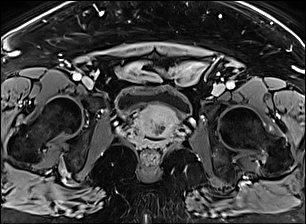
Post-contrast fat-suppressed T1-weighted MRI, axial slice.
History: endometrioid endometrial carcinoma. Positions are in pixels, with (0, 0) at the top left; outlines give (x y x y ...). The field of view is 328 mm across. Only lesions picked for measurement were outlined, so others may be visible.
The outer part of the uterine tumor is seen (29 × 28 mm); outline (156 111 161 111 163 112 169 119 169 128 168 131 164 135 161 136 153 136 149 135 145 126 145 119 146 117 150 113).